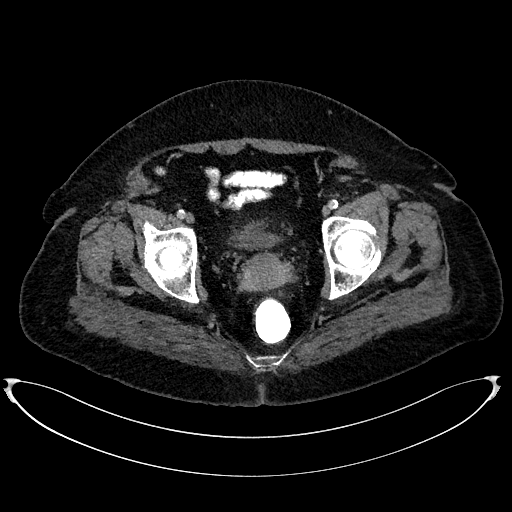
Contrast-enhanced CT (venous phase), axial slice, soft-tissue window.
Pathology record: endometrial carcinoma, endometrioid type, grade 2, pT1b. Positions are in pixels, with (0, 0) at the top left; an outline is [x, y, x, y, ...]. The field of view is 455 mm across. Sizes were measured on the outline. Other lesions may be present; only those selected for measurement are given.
- Uterus (wall and tumor together): 53 mm in long axis; outline [261, 254, 275, 255, 282, 262, 290, 264, 296, 275, 295, 282, 286, 282, 268, 290, 242, 290, 238, 287, 251, 260]